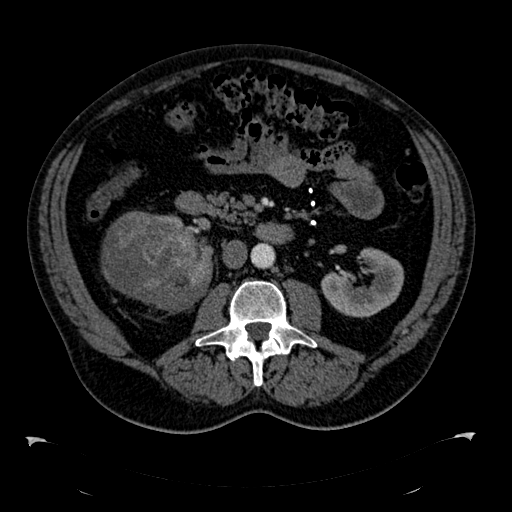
Picture 1: Contrast-enhanced CT, axial slice, soft-tissue window (W 450, L 110), mean of 3 thin slices.
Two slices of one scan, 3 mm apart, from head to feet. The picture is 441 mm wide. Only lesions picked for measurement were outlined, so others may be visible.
FINDINGS: A right renal mass is seen (9.9 × 8.0 cm, mean 45 HU).
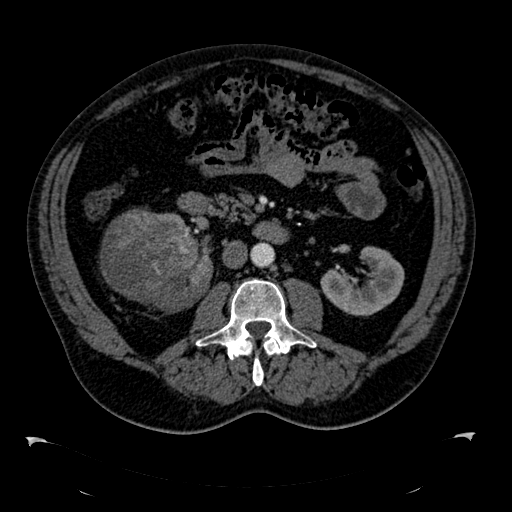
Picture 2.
FINDINGS: A right renal mass is seen (10.2 × 8.4 cm, about 45 HU).
IMPRESSION: The right renal mass proved to be clear cell RCC.